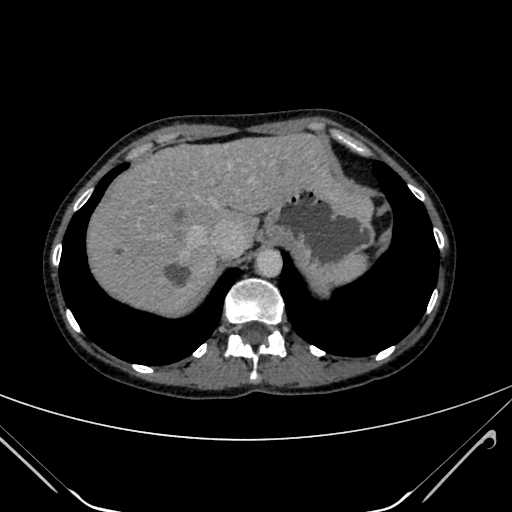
TECHNIQUE: Axial slice of a contrast-enhanced CT, soft-tissue window (W 400, L 90).
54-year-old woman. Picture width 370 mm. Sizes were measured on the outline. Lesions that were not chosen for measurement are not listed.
FINDINGS:
1. The picture shows a lesion in the liver, 2.4 × 2.0 cm, averaging 35 HU.
2. The outer part of the mass in the liver is seen (1.3 cm in long axis).